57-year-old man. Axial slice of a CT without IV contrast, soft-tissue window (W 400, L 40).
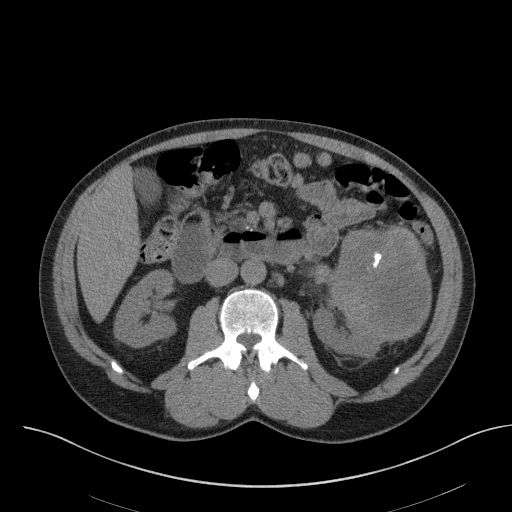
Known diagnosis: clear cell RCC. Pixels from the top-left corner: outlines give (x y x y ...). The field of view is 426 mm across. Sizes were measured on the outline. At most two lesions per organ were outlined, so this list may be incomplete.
FINDINGS: Tumor in the left kidney: 10.1 cm in long axis, averaging 30 HU; outline (402 228 416 237 425 263 431 299 426 318 411 336 399 340 381 338 355 323 336 305 333 294 333 276 342 241 350 232).